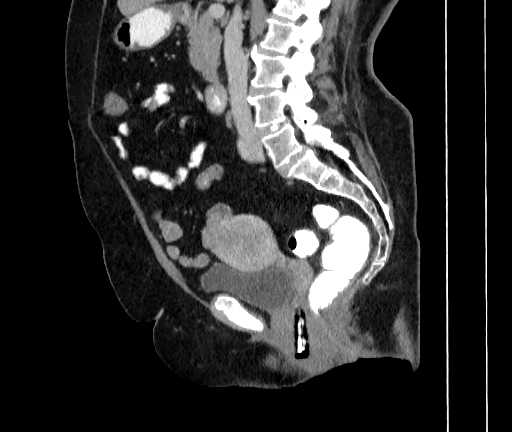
TECHNIQUE: Sagittal reformat of a contrast-enhanced CT (venous phase), soft-tissue window.
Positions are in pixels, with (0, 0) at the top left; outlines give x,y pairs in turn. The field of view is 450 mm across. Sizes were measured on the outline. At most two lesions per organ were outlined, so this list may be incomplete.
FINDINGS: Uterus with the tumor inside it: 100 × 52 mm; outline (238,213,250,213,264,220,271,229,282,255,306,258,314,273,310,277,309,287,304,296,294,296,295,287,287,268,272,265,257,272,249,272,231,267,215,255,211,242,219,222).
IMPRESSION: Tissue diagnosis of the tumor in the uterus: endometrioid endometrial carcinoma.